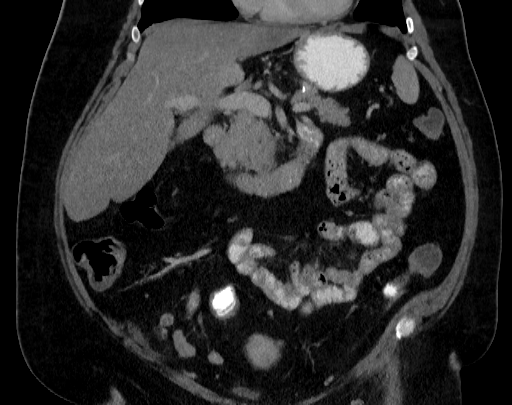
Coronal reformat of a CT, soft-tissue window (W 400, L 90).
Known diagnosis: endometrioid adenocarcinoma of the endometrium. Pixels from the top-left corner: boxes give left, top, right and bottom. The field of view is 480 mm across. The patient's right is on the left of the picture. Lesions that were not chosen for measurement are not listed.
A perihepatic lymph node is seen (16 × 9 mm); <box>234 83 250 92</box>. Outer part of the uterus: 38 × 34 mm; <box>242 333 282 369</box>.